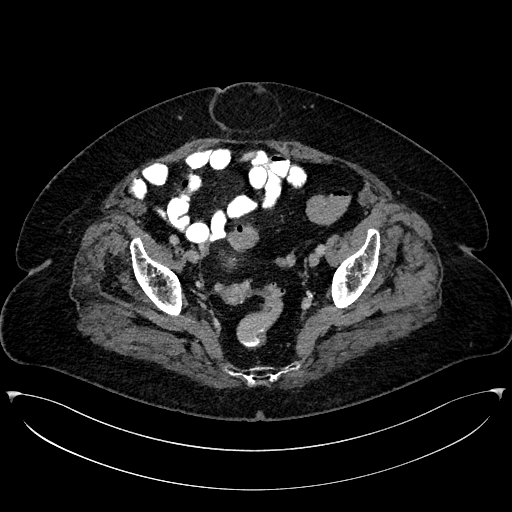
Picture 1: Venous-phase CT, axial slice, soft-tissue window (W 360, L 60).
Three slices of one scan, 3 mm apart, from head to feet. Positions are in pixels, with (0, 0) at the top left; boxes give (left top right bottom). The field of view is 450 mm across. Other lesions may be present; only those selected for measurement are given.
FINDINGS: Edge of the uterus: 16 mm in long axis; box (222 255 237 270).
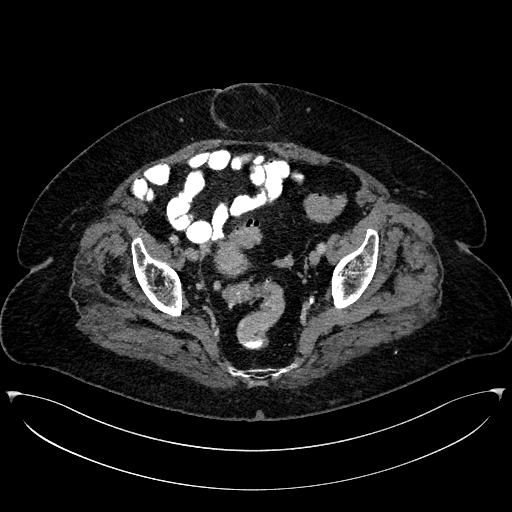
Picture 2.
FINDINGS: The picture shows the edge of the uterus, 36 × 28 mm; box (213 242 248 277).
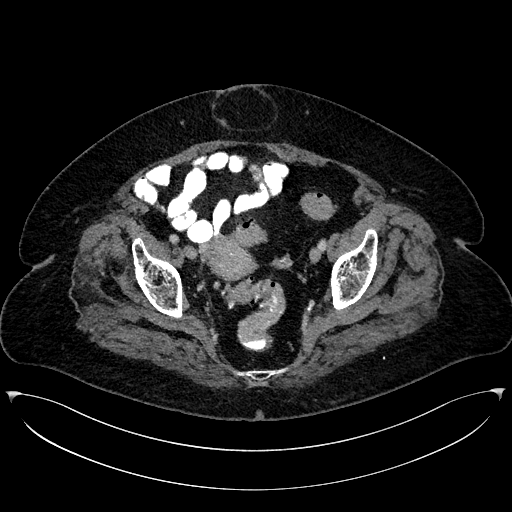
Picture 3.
FINDINGS: The uterus is seen (49 mm in long axis, mean 85 HU); box (204 236 256 280).